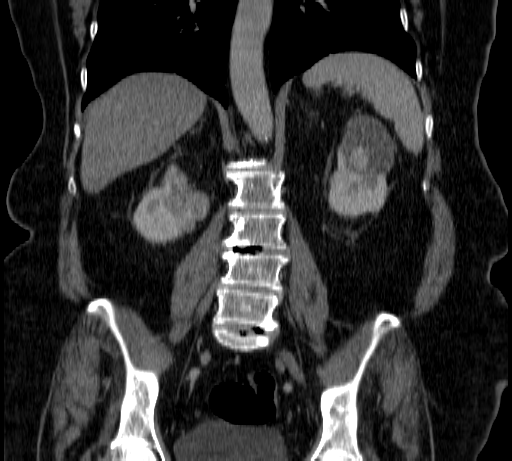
Coronal reformat of a contrast-enhanced CT, soft-tissue window.
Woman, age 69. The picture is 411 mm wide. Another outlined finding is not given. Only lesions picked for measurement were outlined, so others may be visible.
| Finding | Details |
|---|---|
| Right renal mass | 58 mm in long axis |
| Mass in the left kidney | 57 × 44 mm |
Tissue diagnosis of the right renal mass: clear cell renal cell carcinoma.